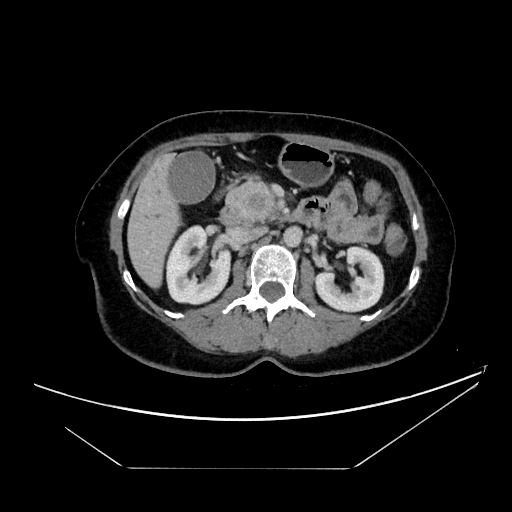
Picture 1: Axial slice of a venous-phase CT, soft-tissue window (W 360, L 60).
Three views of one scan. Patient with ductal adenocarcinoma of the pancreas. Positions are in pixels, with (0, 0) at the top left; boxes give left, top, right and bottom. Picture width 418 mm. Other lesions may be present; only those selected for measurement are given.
- Mass in the head of the pancreas: 3.8 × 3.2 cm; <box>227 182 272 220</box>
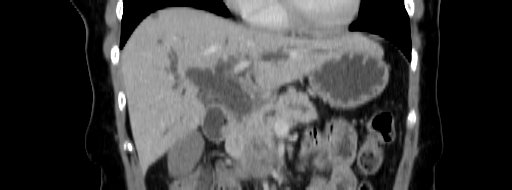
Picture 2: Coronal reformat of a venous-phase CT, soft-tissue window.
- Mass in the head of the pancreas: 4.9 × 3.9 cm; <box>226 120 272 177</box>
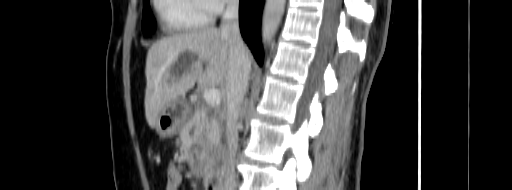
Picture 3: Venous-phase CT, sagittal reformat, soft-tissue window.
- Mass in the head of the pancreas: 5.0 × 3.2 cm; <box>180 120 221 177</box>
Over the whole scan the mass in the head of the pancreas measures 3.8 × 3.3 × 4.8 cm (long axis, short axis, height), about 25 mL.